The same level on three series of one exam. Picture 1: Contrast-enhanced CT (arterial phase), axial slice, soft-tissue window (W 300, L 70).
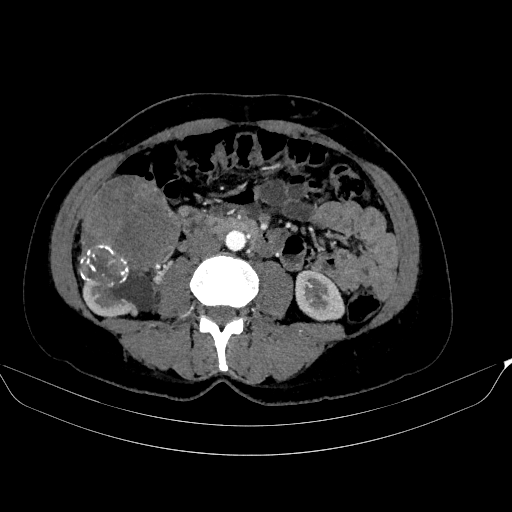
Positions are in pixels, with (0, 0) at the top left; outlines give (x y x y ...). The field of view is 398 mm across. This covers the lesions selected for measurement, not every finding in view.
FINDINGS:
1. Right renal lesion: 4.0 × 3.1 cm, averaging 60 HU; outline (98 243 106 246 125 262 128 268 127 278 121 283 111 286 84 280 78 268 79 259 84 249).
2. Tumor in the right kidney: 7.6 × 6.8 cm, mean 40 HU; outline (120 176 142 177 153 184 163 195 179 224 178 236 172 250 164 259 142 271 130 271 126 260 92 236 85 224 86 210 93 196 106 182).
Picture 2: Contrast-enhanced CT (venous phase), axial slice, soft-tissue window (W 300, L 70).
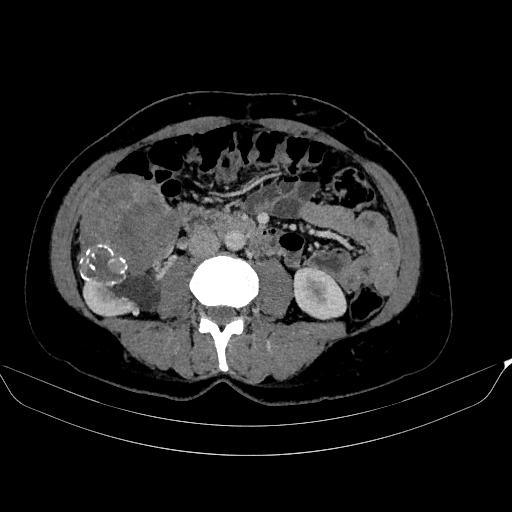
FINDINGS:
1. The picture shows a right renal lesion, 4.0 × 3.1 cm, averaging 65 HU; outline (96 244 106 246 125 262 127 268 126 277 120 283 109 286 84 279 79 271 79 259 82 250).
2. A tumor in the right kidney is seen (7.8 × 7.6 cm, averaging 45 HU); outline (117 175 136 175 154 185 179 221 178 233 167 252 152 266 140 270 130 267 122 256 106 245 82 241 80 233 83 211 91 194 99 184).
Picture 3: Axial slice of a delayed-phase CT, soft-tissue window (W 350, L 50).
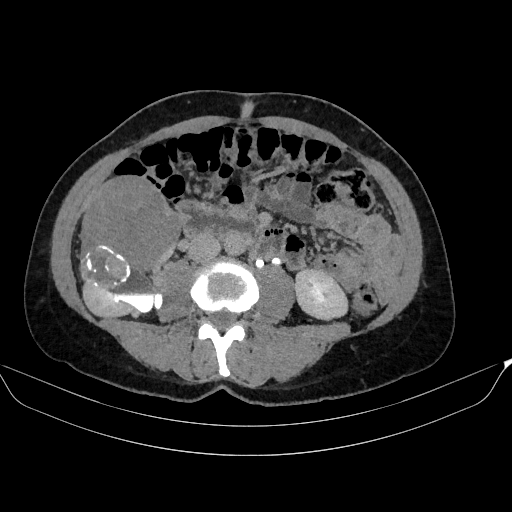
FINDINGS:
1. A right renal lesion is seen (4.2 × 3.1 cm, mean 70 HU); outline (97 244 121 256 129 267 130 271 127 279 123 283 109 288 94 286 82 278 80 271 80 257 83 248 89 245).
2. A tumor in the right kidney is seen (7.7 cm in long axis, mean 45 HU); outline (137 176 148 180 161 191 180 218 180 231 172 249 156 264 141 272 135 271 122 255 95 241 84 225 85 208 89 198 112 178).
The tumor in the right kidney measures 40 HU on picture 1 (arterial phase), 45 HU on picture 2 (venous phase) and 45 HU on picture 3 (delayed phase).
IMPRESSION: The tumor in the right kidney proved to be renal cell carcinoma of the clear cell type.